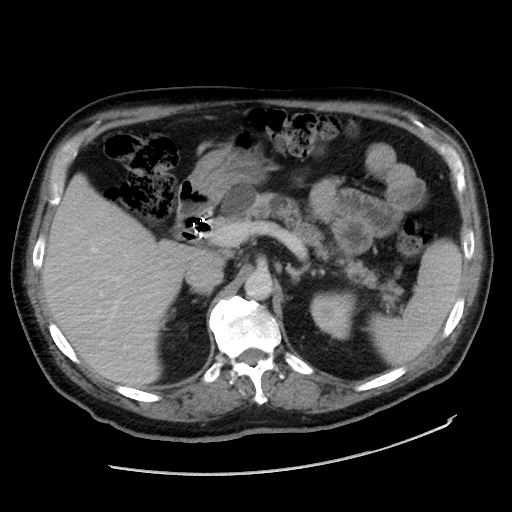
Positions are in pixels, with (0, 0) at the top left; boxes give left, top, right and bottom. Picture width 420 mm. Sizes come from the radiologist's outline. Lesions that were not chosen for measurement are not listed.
FINDINGS: A pancreatic mass is seen (3.5 × 1.9 cm); <box>220 183 256 214</box>.
Contrast-enhanced CT, axial slice, soft-tissue window.